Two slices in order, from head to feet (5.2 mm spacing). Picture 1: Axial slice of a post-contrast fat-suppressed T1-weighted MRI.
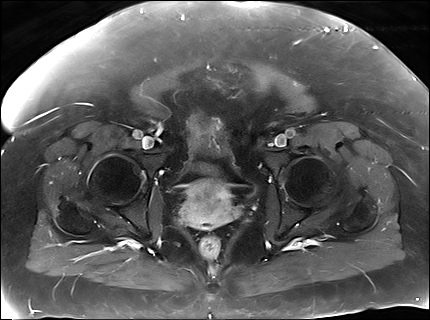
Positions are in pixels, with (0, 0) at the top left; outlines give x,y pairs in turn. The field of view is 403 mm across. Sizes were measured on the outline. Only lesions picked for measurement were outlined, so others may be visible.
- Outer part of the uterus: 53 mm in long axis; outline (213,179,227,187,232,194,231,213,226,223,212,229,193,227,186,224,180,215,187,193,193,186)
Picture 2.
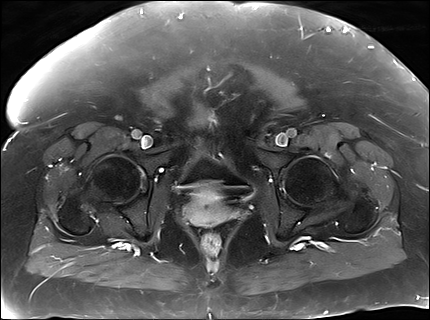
- Outer part of the uterus: 39 mm in long axis; outline (203,187,211,187,222,195,225,203,226,212,224,219,217,223,208,226,197,226,188,219,186,214,187,204,193,195)